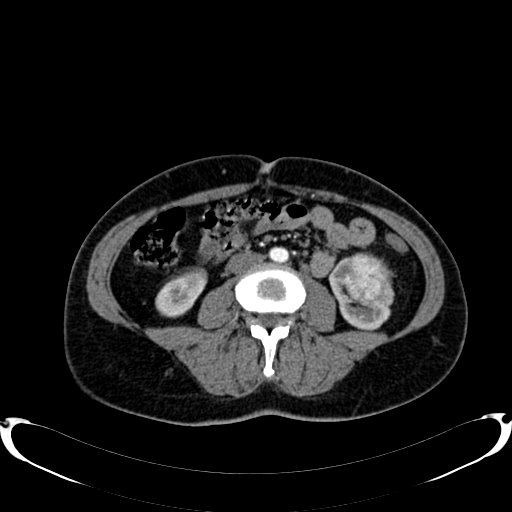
Picture 1: Axial slice of a contrast-enhanced CT, soft-tissue window (W 360, L 60), mean of 3 thin slices.
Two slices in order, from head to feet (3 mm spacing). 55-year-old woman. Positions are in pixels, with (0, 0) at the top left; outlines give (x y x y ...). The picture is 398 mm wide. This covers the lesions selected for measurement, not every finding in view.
Measured lesion: Mass in the left kidney: 39 mm in long axis; outline (359 252 366 252 371 254 386 266 387 276 380 291 367 301 360 301 349 298 344 283 352 258).
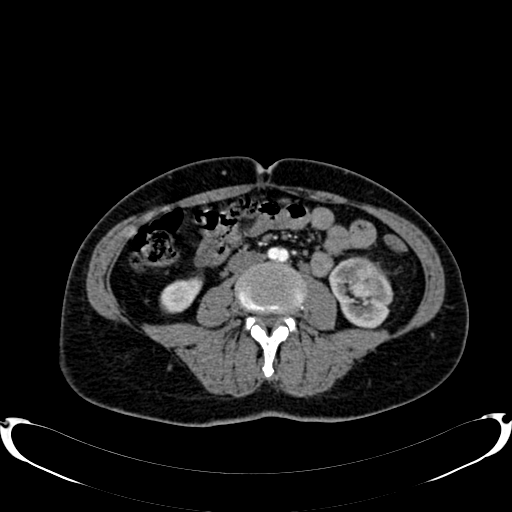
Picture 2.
Outer part of the mass in the left kidney: 23 mm in long axis; outline (361 271 371 271 376 278 376 284 371 295 364 297 355 296 349 287 349 280).
Pathology of the mass in the left kidney: clear cell renal cell carcinoma.